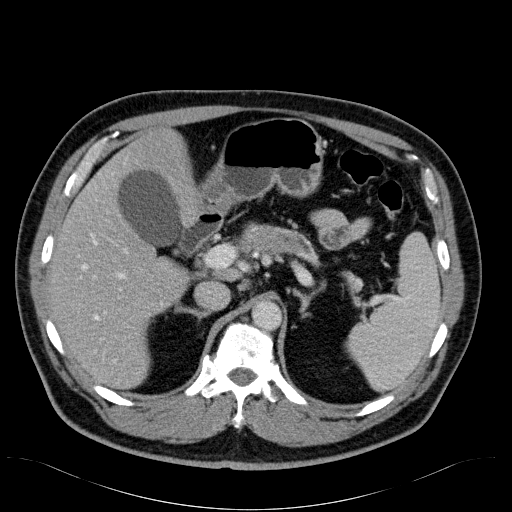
Picture 1: Contrast-enhanced CT, axial slice, soft-tissue window (W 350, L 50).
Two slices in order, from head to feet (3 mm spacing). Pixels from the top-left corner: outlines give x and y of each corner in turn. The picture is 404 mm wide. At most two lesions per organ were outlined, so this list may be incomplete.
Mass in the body of the pancreas: 40 × 19 mm, averaging 60 HU; <outline>273 228 301 236 306 242 299 253 262 250 257 244 257 233 262 229</outline>.
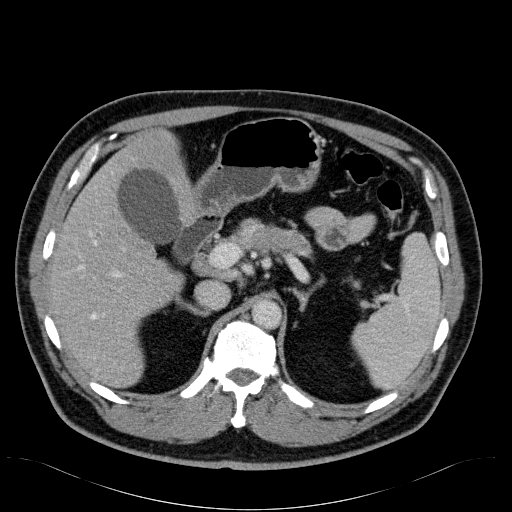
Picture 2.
A mass in the body of the pancreas is seen (41 mm in long axis, mean 65 HU); <outline>271 228 286 231 305 238 306 241 299 252 289 249 263 249 255 245 257 231</outline>.
The mass in the body of the pancreas proved to be ductal adenocarcinoma of the pancreas.